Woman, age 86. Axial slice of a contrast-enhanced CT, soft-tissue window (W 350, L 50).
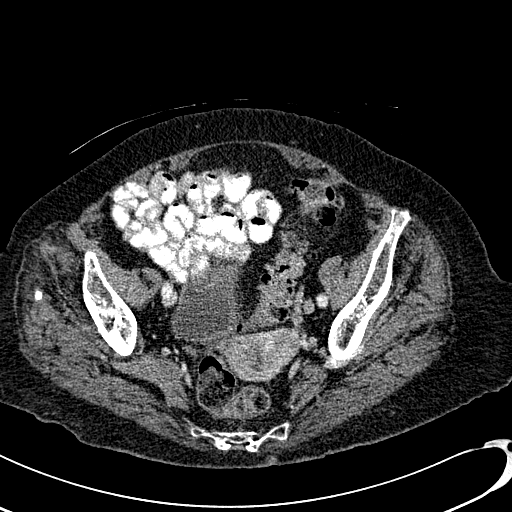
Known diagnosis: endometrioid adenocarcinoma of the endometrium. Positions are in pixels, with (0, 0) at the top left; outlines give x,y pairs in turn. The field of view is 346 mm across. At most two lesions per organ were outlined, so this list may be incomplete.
Selected for measurement:
- Endometrial mass: 18 mm in long axis, about 50 HU; outline (256,346,264,347,267,351,269,357,269,364,262,371,253,371,248,363,250,351,252,348)